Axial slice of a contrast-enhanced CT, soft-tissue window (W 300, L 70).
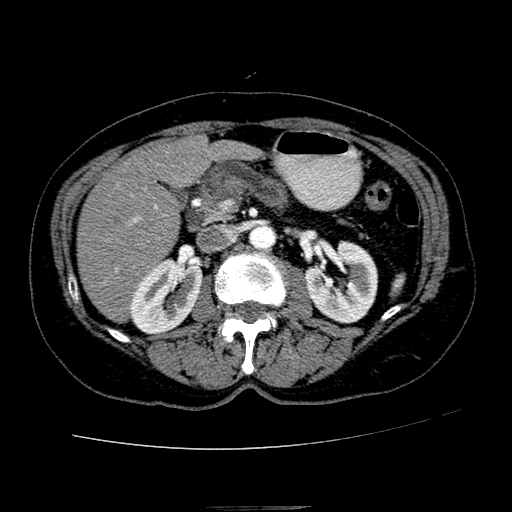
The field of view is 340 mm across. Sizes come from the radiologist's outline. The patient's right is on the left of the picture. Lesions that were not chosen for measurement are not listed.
- Lesion in the pancreas: 16 mm in long axis, averaging 35 HU